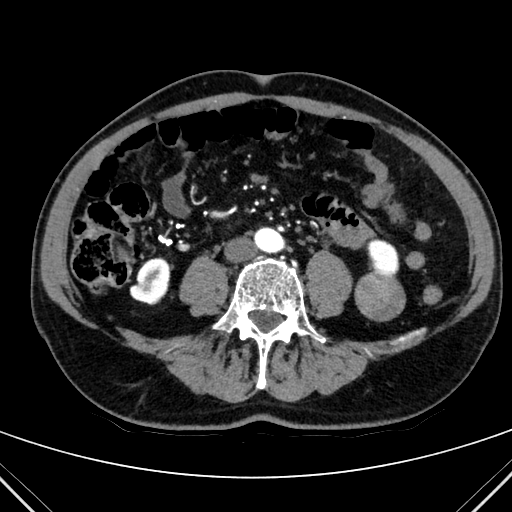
Picture 1: Contrast-enhanced CT (arterial phase), axial slice, soft-tissue window (W 350, L 50).
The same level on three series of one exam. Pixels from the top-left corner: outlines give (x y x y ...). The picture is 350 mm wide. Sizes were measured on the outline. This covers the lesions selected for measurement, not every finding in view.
A left renal mass is seen (36 × 32 mm, averaging 60 HU); outline (373 272 384 273 399 282 404 292 405 300 403 308 397 316 388 320 376 320 360 312 355 301 355 287 361 277).
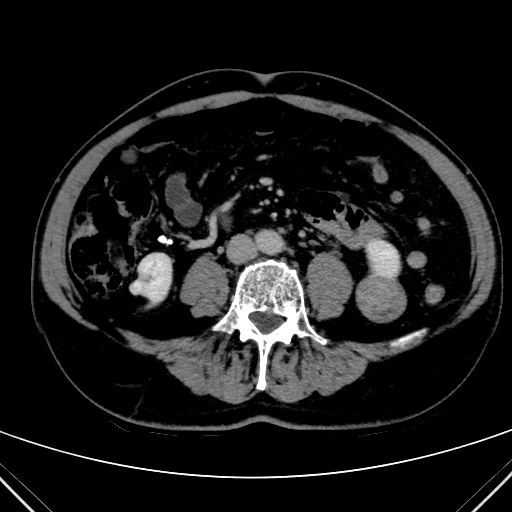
Picture 2: Axial slice of a contrast-enhanced CT, soft-tissue window (W 300, L 70), mean of 3 thin slices.
Left renal mass: 37 × 33 mm, mean 65 HU; outline (388 275 401 284 406 303 404 311 396 318 385 322 377 322 369 319 360 311 355 292 358 282 367 276).
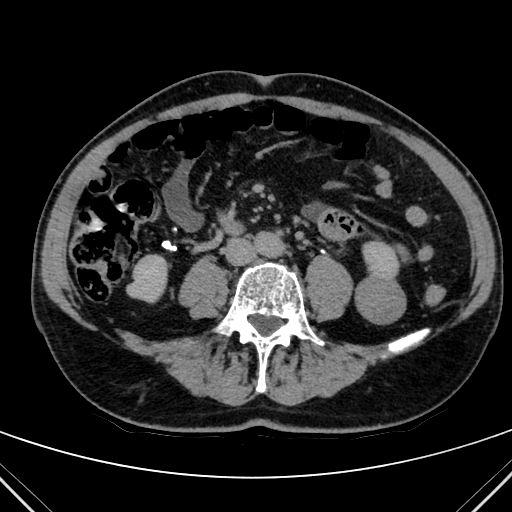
Picture 3: Delayed-phase CT, axial slice, soft-tissue window (W 350, L 50).
A left renal mass is seen (37 mm in long axis, about 50 HU); outline (378 276 389 278 398 283 405 297 404 310 401 316 392 322 383 324 364 318 355 301 355 290 362 280).
Mean attenuation of the left renal mass: 60 HU on picture 1 (arterial phase), 65 HU on picture 2 and 50 HU on picture 3 (delayed phase).
Tissue diagnosis of the left renal mass: clear cell renal cell carcinoma.